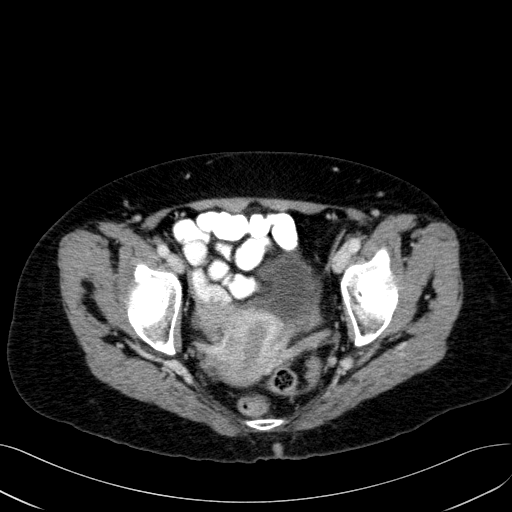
Axial slice of a CT, soft-tissue window.
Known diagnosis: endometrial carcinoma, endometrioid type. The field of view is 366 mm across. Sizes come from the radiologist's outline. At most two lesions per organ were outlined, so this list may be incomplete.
Outlined region in the uterus: 60 × 36 mm.